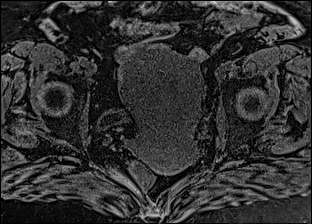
Picture 1: Post-contrast fat-suppressed T1-weighted MRI, axial slice. 279 mm wide.
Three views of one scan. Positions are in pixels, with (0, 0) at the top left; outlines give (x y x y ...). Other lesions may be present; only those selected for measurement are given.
The uterus (wall and tumor together) is seen (118 × 77 mm); outline (145 46 168 46 179 51 199 67 203 78 204 106 193 134 200 155 188 168 175 174 164 175 150 169 126 145 126 139 134 137 137 130 120 98 118 75 122 62).
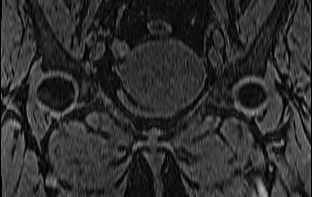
Picture 2: Coronal reformat of a post-contrast fat-suppressed T1-weighted MRI. 279 mm wide.
The picture shows the uterus (wall and tumor together), 78 × 66 mm; outline (159 38 179 38 196 54 202 67 204 84 200 93 188 106 178 111 148 111 133 99 118 75 130 53 141 43).
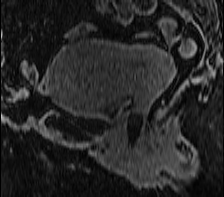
Picture 3: Sagittal reformat of a post-contrast fat-suppressed T1-weighted MRI. 200 mm wide.
The uterus (wall and tumor together) is seen (116 × 66 mm); outline (76 38 116 40 126 45 156 45 168 53 175 66 175 75 164 93 152 101 146 109 135 109 134 99 128 97 114 103 110 111 66 111 54 99 46 74 55 53).
Over the whole scan the uterus (wall and tumor together) measures 118 × 77 mm across and 66 mm from top to bottom, about 280 mL.